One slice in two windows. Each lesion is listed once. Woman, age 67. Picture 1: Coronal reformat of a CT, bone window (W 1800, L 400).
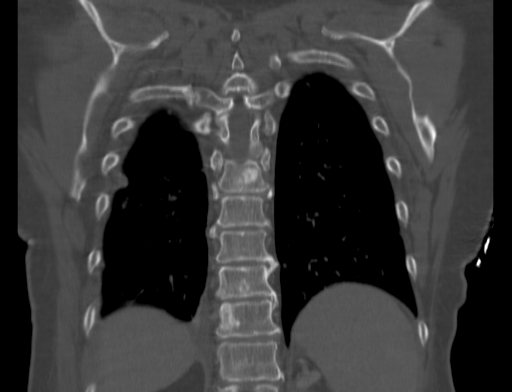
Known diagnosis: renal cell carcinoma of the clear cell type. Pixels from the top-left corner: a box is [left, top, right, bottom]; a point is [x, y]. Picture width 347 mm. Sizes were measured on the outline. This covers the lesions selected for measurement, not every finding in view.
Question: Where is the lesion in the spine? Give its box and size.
Answer: Box [243, 167, 257, 183], 12 × 10 mm.
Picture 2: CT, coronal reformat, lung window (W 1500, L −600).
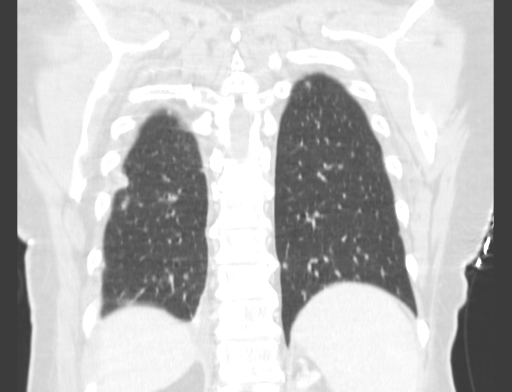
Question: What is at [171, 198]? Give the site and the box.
Answer: Edge of the lesion in the right lung, 6 mm in long axis; box [168, 196, 176, 201].